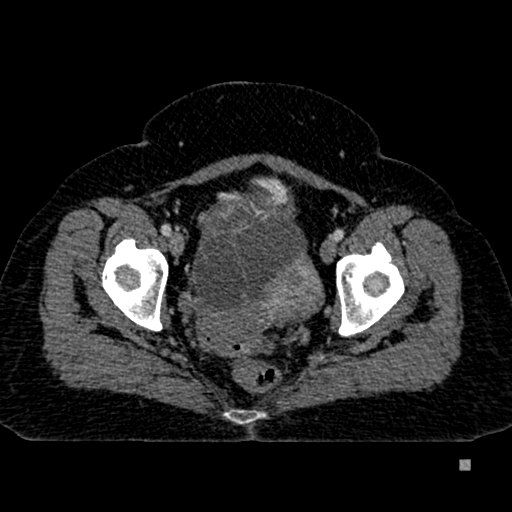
Picture 1: Axial slice of a venous-phase CT, soft-tissue window (W 450, L 110).
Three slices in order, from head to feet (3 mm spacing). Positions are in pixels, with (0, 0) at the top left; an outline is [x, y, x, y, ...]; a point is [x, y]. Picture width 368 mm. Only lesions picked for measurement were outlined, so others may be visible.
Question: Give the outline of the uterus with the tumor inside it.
Answer: Outline [269, 180, 280, 181, 293, 194, 298, 217, 322, 285, 322, 301, 315, 314, 309, 317, 264, 327, 261, 333, 267, 344, 264, 350, 232, 356, 220, 354, 207, 349, 200, 342, 196, 330, 197, 316, 190, 278, 194, 255, 201, 238, 199, 215, 202, 210, 229, 193, 238, 193], 132 × 98 mm, mean 45 HU.
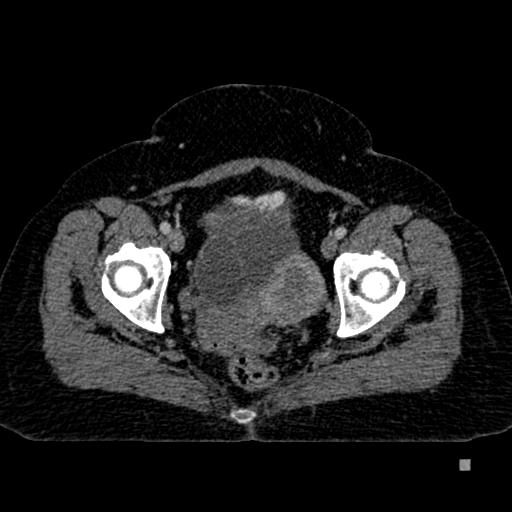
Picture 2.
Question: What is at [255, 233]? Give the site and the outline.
Answer: Uterus, 127 × 96 mm, mean 45 HU; outline [274, 191, 282, 191, 290, 203, 290, 223, 301, 242, 304, 254, 314, 264, 323, 283, 325, 300, 317, 313, 306, 319, 283, 325, 267, 324, 262, 329, 262, 332, 275, 340, 278, 346, 275, 352, 259, 356, 243, 352, 208, 351, 199, 340, 198, 304, 192, 293, 190, 279, 193, 264, 207, 240, 201, 218, 205, 211, 220, 206, 235, 196, 259, 198].
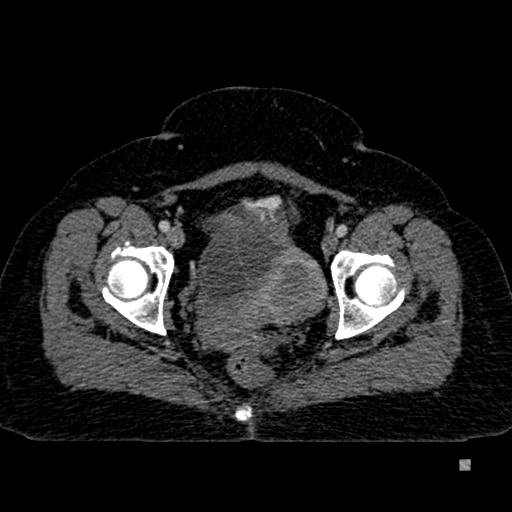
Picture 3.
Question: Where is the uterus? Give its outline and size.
Answer: Outline [277, 195, 283, 202, 286, 232, 308, 253, 325, 281, 325, 303, 311, 318, 258, 327, 258, 334, 271, 340, 273, 344, 270, 351, 217, 349, 200, 333, 193, 280, 196, 262, 212, 240, 204, 226, 205, 217, 209, 212, 235, 204, 244, 198], 119 mm in long axis, averaging 50 HU.
Pathology of the tumor in the uterus: endometrioid endometrial carcinoma.